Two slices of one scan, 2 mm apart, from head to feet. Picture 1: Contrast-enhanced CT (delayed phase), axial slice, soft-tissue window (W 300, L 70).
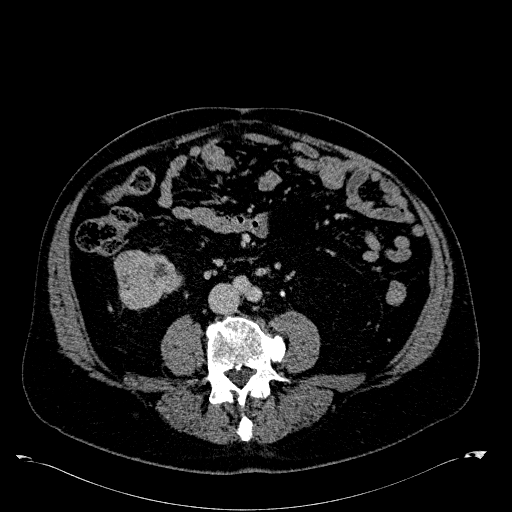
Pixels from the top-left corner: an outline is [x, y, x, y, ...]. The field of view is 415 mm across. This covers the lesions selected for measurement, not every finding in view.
Selected for measurement:
- Right renal mass: 57 × 47 mm; outline [127, 250, 140, 250, 147, 254, 162, 255, 173, 264, 181, 276, 181, 282, 174, 290, 163, 293, 155, 303, 131, 309, 120, 298, 114, 266, 115, 259, 121, 252]
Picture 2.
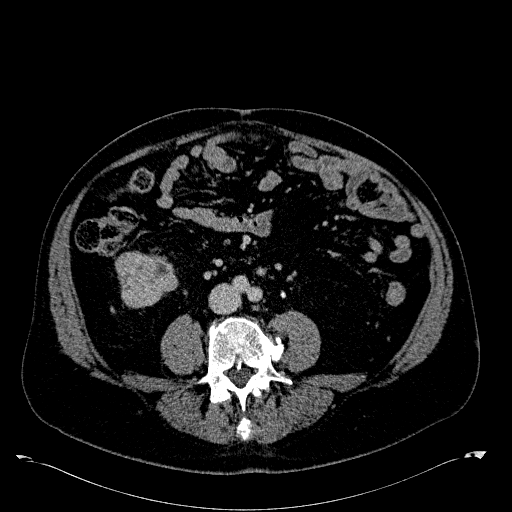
- Right renal mass: 54 × 46 mm; outline [127, 251, 158, 256, 171, 265, 177, 284, 175, 289, 162, 293, 154, 303, 131, 307, 122, 298, 115, 261, 121, 253]
Tissue diagnosis of the right renal mass: clear cell RCC.